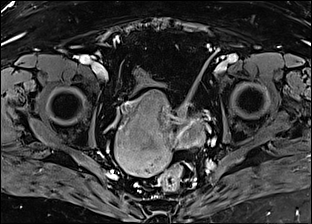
Picture 1: Axial slice of a post-contrast fat-suppressed T1-weighted MRI. 279 mm wide.
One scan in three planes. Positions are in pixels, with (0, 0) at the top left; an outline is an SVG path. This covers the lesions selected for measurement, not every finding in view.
The uterus (wall and tumor together) is seen (81 × 53 mm); outline M157 89L167 97L169 104V138L172 154L167 167L150 177H138L126 173L117 163L114 154L115 136L123 117L120 107L127 101Z.
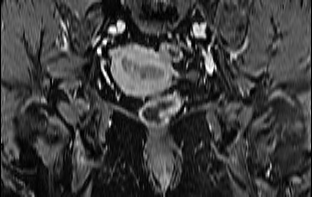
Picture 2: Coronal reformat of a post-contrast fat-suppressed T1-weighted MRI. 279 mm wide.
The uterus (wall and tumor together) is seen (58 × 48 mm); outline M137 43L155 51L170 63V84L157 95L135 97L125 95L111 73L112 58L119 45Z.
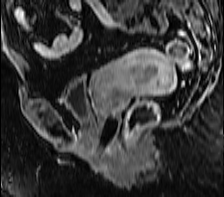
Picture 3: Post-contrast fat-suppressed T1-weighted MRI, sagittal reformat. 200 mm wide.
Uterus (wall and tumor together): 83 × 48 mm; outline M133 49H156L170 59L175 67L177 81L175 88L169 93L132 98L114 115H97L94 111L89 94L91 72L101 65L124 55Z.
In three dimensions the uterus (wall and tumor together) is 82 × 56 mm across and 66 mm from top to bottom, with a volume near 120 mL.
Tissue diagnosis of the tumor in the uterus: endometrioid endometrial carcinoma.